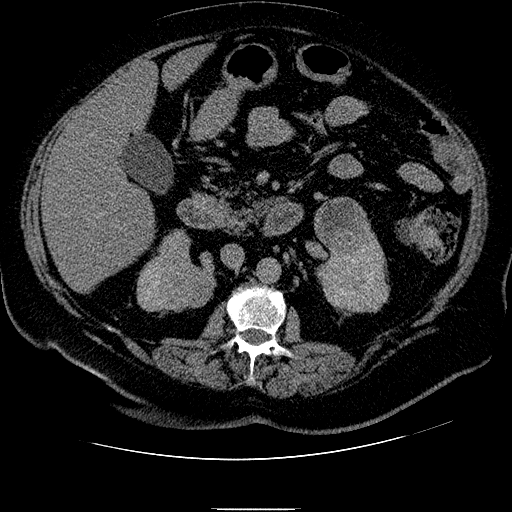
Picture 1: Delayed-phase CT, axial slice, soft-tissue window (W 300, L 70).
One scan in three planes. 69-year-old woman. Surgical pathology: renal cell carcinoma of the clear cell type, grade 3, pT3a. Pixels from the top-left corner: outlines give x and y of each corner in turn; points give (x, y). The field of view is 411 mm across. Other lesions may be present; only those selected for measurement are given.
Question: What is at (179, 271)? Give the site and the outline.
Answer: Right renal mass, 6.1 cm in long axis, about 65 HU; <outline>177 237 185 241 191 262 212 280 212 293 202 306 168 309 158 298 162 249 170 238</outline>.
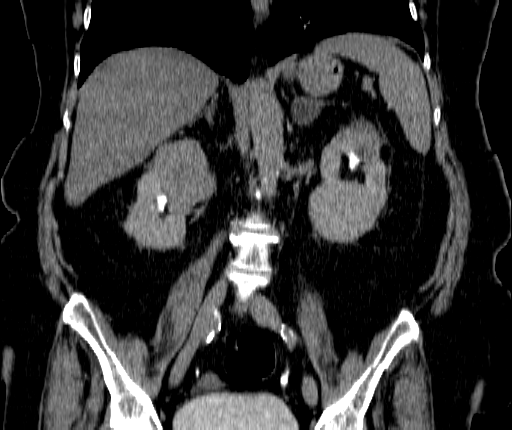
Picture 2: Contrast-enhanced CT (delayed phase), coronal reformat, soft-tissue window (W 300, L 70).
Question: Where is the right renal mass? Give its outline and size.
Answer: <outline>194 137 206 156 207 170 214 182 209 195 192 206 184 217 169 217 169 199 160 188 158 178 147 169 154 161 159 144 167 140</outline>, 6.8 cm in long axis, mean 60 HU.
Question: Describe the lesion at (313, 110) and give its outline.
Answer: Left adrenal mass, 3.6 cm in long axis, mean 5 HU; <outline>302 93 307 94 310 97 315 97 318 100 332 100 332 102 329 105 325 106 322 109 314 120 308 124 301 124 294 120 290 114 290 109 295 97</outline>.
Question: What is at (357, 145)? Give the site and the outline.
Answer: Edge of the mass in the left kidney, 3.2 cm in long axis; <outline>366 128 376 134 378 138 378 142 381 144 379 151 381 164 365 164 356 158 354 153 346 148 346 144 351 142 353 134</outline>.
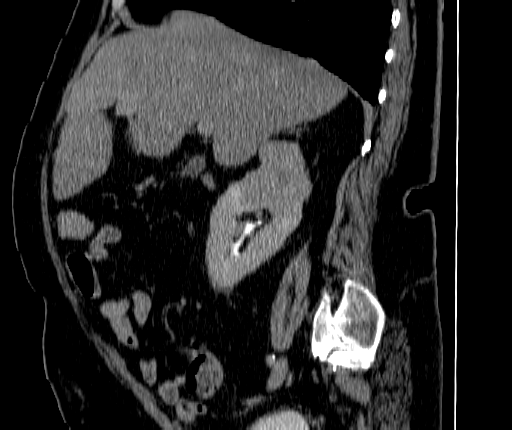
Picture 3: Contrast-enhanced CT (delayed phase), sagittal reformat, soft-tissue window (W 300, L 70).
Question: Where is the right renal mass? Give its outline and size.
Answer: <outline>267 140 293 140 303 156 309 189 297 213 289 217 272 217 266 205 245 204 243 197 238 192 237 184 249 172 260 167 259 146</outline>, 6.5 × 5.2 cm, averaging 60 HU.
Over the whole scan the right renal mass measures 6.1 × 4.5 cm across and 6.5 cm from top to bottom, about 71 mL.